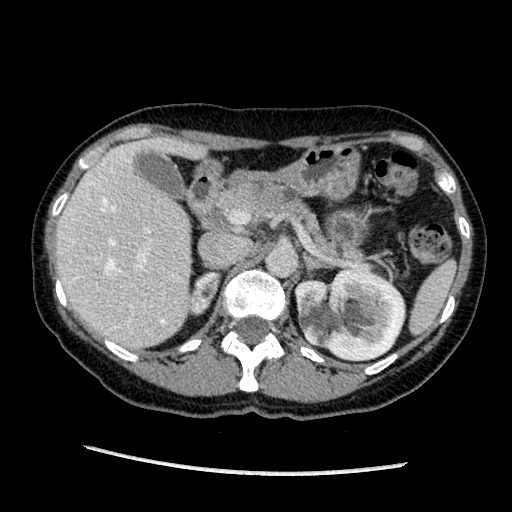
Picture 1: Axial slice of a venous-phase CT, soft-tissue window (W 350, L 50).
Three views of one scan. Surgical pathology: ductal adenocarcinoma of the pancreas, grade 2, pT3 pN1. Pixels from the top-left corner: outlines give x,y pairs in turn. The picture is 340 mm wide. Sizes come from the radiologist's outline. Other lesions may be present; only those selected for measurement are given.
FINDINGS: Tumor in the body of the pancreas: 33 × 21 mm, averaging 85 HU; outline (263,183,271,183,277,186,283,194,284,204,280,211,274,213,256,213,245,211,238,207,236,199,236,192,238,189,246,186,253,186).
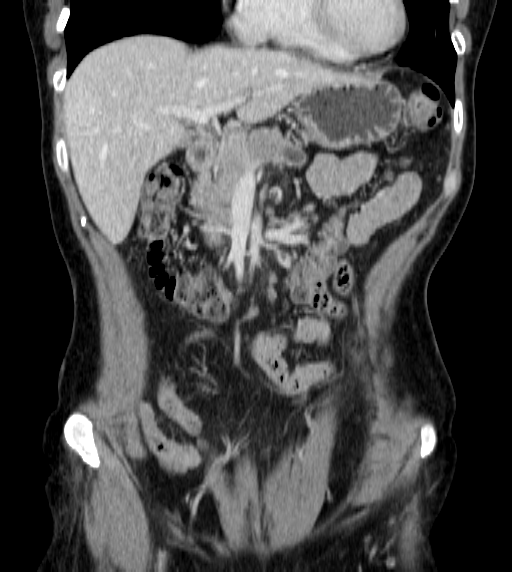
Picture 2: Venous-phase CT, coronal reformat, soft-tissue window (W 350, L 50).
FINDINGS: The picture shows a tumor in the body of the pancreas, 37 × 21 mm, about 80 HU; outline (254,132,277,132,279,137,287,138,290,142,280,155,286,160,284,162,254,159,236,148,245,143,247,136).
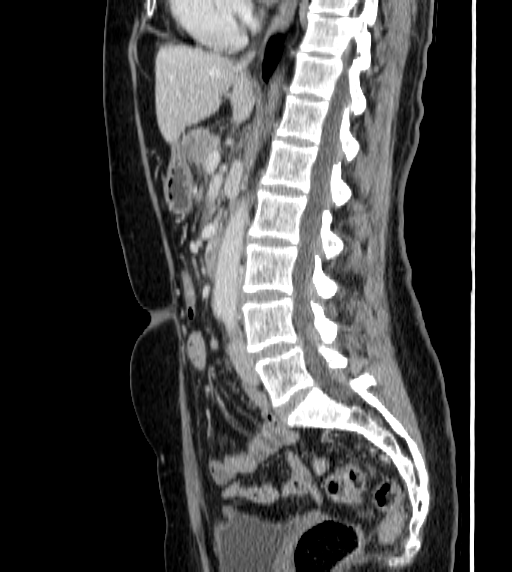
Picture 3: Sagittal reformat of a contrast-enhanced CT (venous phase), soft-tissue window (W 350, L 50).
FINDINGS: A tumor in the body of the pancreas is seen (25 × 20 mm, about 75 HU); outline (190,132,205,132,217,136,211,139,215,142,214,147,204,158,192,159,186,156,183,150,183,136).
In three dimensions the tumor in the body of the pancreas is 33 × 21 mm across and 20 mm from top to bottom, with a volume near 7.3 mL.